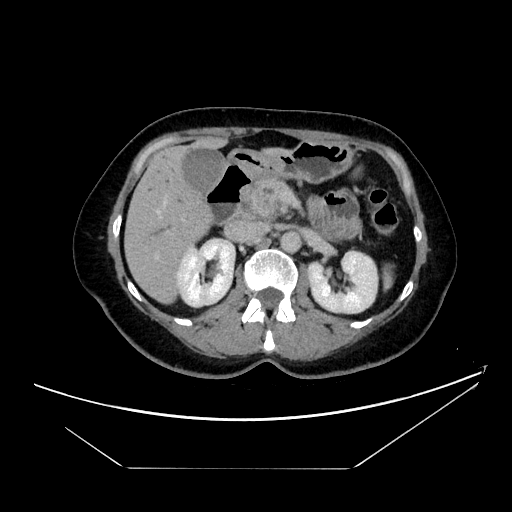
Venous-phase CT, axial slice, soft-tissue window (W 350, L 50).
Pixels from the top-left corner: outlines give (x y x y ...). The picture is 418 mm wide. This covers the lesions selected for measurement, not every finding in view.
- Tumor in the head of the pancreas: 2.8 cm in long axis; outline (260 183 270 183 275 187 276 193 273 201 273 211 269 215 259 215 251 202 250 193)
The tumor in the head of the pancreas proved to be pancreatic ductal adenocarcinoma.